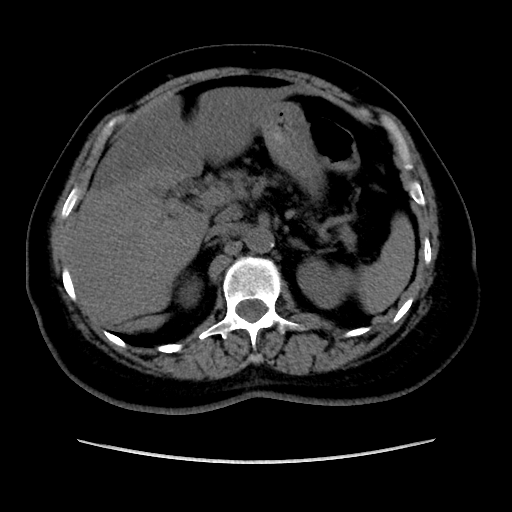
Picture 1: CT, axial slice, soft-tissue window (W 300, L 70).
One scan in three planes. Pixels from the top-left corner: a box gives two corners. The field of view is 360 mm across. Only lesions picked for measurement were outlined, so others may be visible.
FINDINGS: Retroperitoneal lymph node: 2.3 × 1.3 cm; box x1=213 y1=203 x2=244 y2=223.
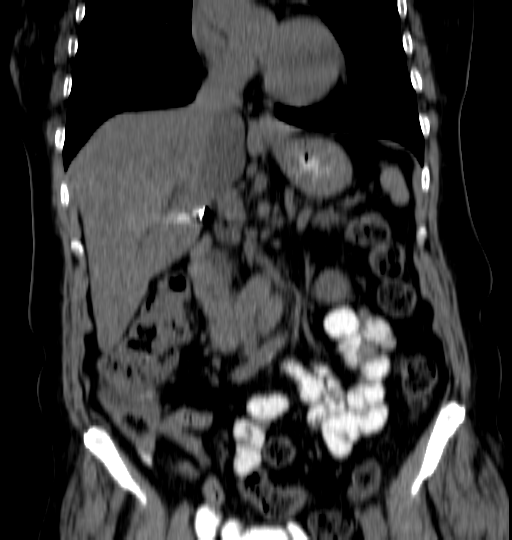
Picture 2: CT, coronal reformat, soft-tissue window (W 300, L 70).
FINDINGS: The picture shows a retroperitoneal lymph node, 3.6 × 2.1 cm; box x1=214 y1=188 x2=247 y2=237.
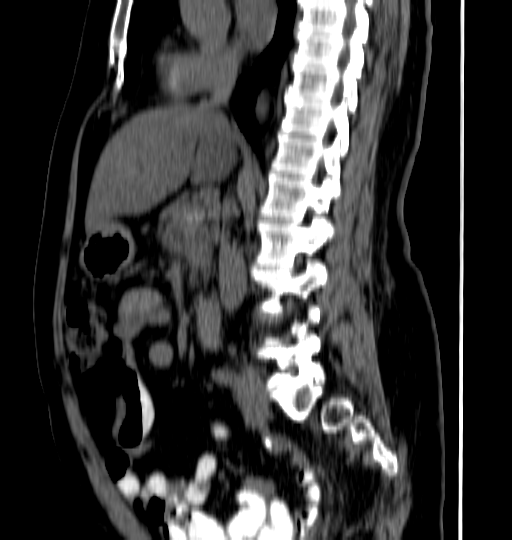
Picture 3: CT, sagittal reformat, soft-tissue window.
FINDINGS:
1. The picture shows a tumor in the pancreas, 2.2 × 1.6 cm; box x1=162 y1=224 x2=184 y2=251.
2. The picture shows a retroperitoneal lymph node, 1.4 cm in short axis; box x1=201 y1=188 x2=220 y2=237.
In three dimensions the retroperitoneal lymph node is 2.3 × 1.3 × 3.5 cm (long axis, short axis, height), with a volume near 4.7 mL.